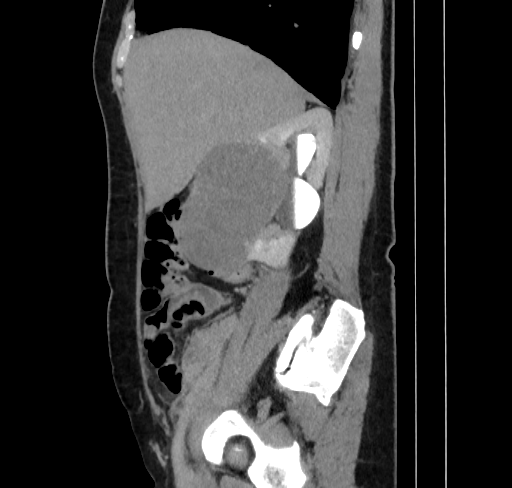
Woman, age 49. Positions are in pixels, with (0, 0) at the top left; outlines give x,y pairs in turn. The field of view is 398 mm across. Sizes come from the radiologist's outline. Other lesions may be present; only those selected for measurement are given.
[{"finding": "mass in the right kidney", "details": "111 × 72 mm", "outline": "(233,136,253,136,276,148,285,159,288,168,285,192,275,215,257,239,247,245,249,252,243,266,227,271,202,268,179,251,180,220,197,168,209,148,217,142)"}]
The mass in the right kidney proved to be clear cell renal cell carcinoma.
Contrast-enhanced CT (delayed phase), sagittal reformat, soft-tissue window (W 350, L 50).